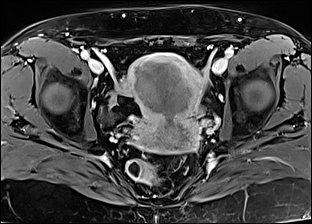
Picture 1: Axial slice of a post-contrast fat-suppressed T1-weighted MRI. 279 mm wide.
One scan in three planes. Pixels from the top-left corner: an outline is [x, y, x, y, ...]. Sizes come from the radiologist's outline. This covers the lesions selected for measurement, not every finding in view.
- Uterus (wall and tumor together): 7.3 cm in long axis; outline [157, 52, 175, 53, 185, 59, 202, 79, 202, 94, 196, 112, 183, 120, 171, 123, 145, 118, 128, 85, 128, 70, 132, 61]
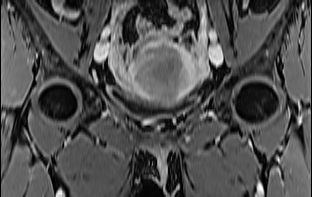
Picture 2: Post-contrast fat-suppressed T1-weighted MRI, coronal reformat. 279 mm wide.
- Uterus (wall and tumor together): 7.0 × 6.2 cm; outline [157, 38, 170, 38, 197, 59, 199, 63, 195, 68, 203, 74, 189, 93, 173, 106, 149, 102, 132, 93, 132, 87, 126, 84, 130, 61, 136, 55, 139, 47]
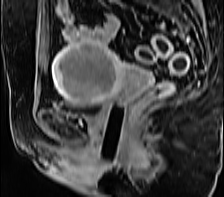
Picture 3: Sagittal reformat of a post-contrast fat-suppressed T1-weighted MRI. 200 mm wide.
- Uterus (wall and tumor together): 6.7 × 6.2 cm; outline [92, 38, 113, 51, 123, 63, 121, 79, 123, 84, 117, 93, 100, 102, 77, 106, 67, 102, 58, 93, 51, 75, 51, 65, 55, 56, 71, 40]
Whole uterus (wall and tumor together): 7.3 × 6.3 cm across and 6.2 cm from top to bottom; volume about 130 mL.
The tumor in the uterus proved to be endometrioid endometrial carcinoma.